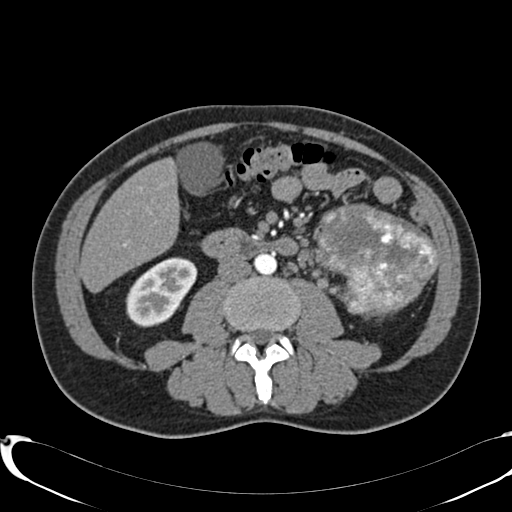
Picture 1: Arterial-phase CT, axial slice, soft-tissue window (W 400, L 40), mean of 3 thin slices. 382 mm wide.
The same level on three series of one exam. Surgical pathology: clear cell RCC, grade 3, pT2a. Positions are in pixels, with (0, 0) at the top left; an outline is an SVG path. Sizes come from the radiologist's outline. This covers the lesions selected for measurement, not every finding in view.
[{"finding": "region outlined for the tumor in the left kidney", "details": "9.3 cm in long axis, averaging 70 HU", "outline": "M358 203L370 205L405 220L427 233L436 250V266L414 298L396 310L378 315H363L348 310L347 301L351 282L348 275L323 266L317 254L320 222L331 209Z"}]
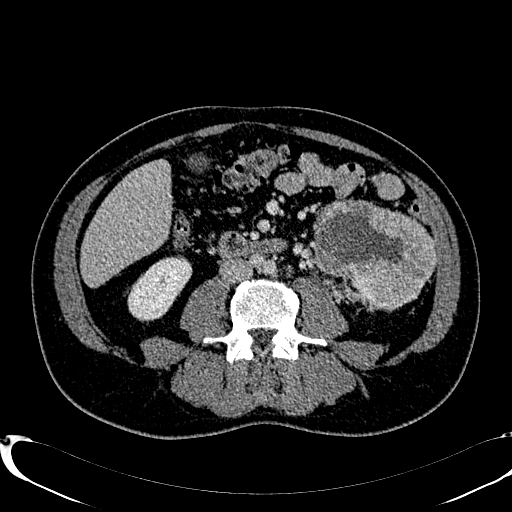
Picture 2: Venous-phase CT, axial slice, soft-tissue window (W 300, L 70). 382 mm wide.
[{"finding": "region outlined for the tumor in the left kidney", "details": "9.6 × 7.0 cm, about 70 HU", "outline": "M340 200L366 201L407 216L428 232L435 253L434 264L412 300L390 309L375 306L360 297L351 281L333 275L317 265L314 223L317 212L324 205Z"}]
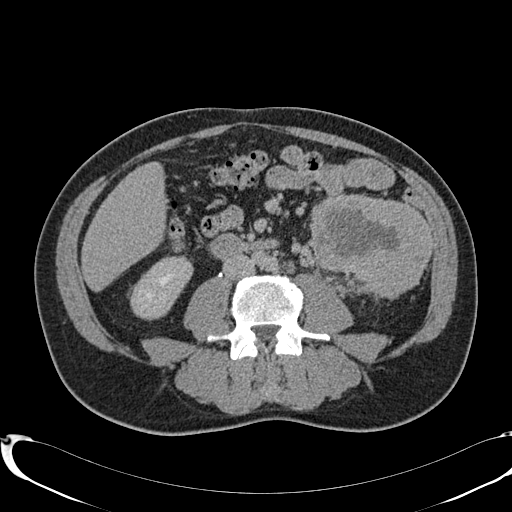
Picture 3: Axial slice of a contrast-enhanced CT (delayed phase), soft-tissue window (W 400, L 40), mean of 3 thin slices. 383 mm wide.
[{"finding": "region outlined for the tumor in the left kidney", "details": "9.3 × 6.8 cm, about 55 HU", "outline": "M352 195L382 198L408 206L420 213L427 225L431 247L417 279L405 291L385 297L374 293L355 274L324 265L313 246L311 221L315 208L329 198Z"}]
The region outlined for the tumor in the left kidney measures 70 HU on picture 1 (arterial phase), 70 HU on picture 2 (venous phase) and 55 HU on picture 3 (delayed phase).